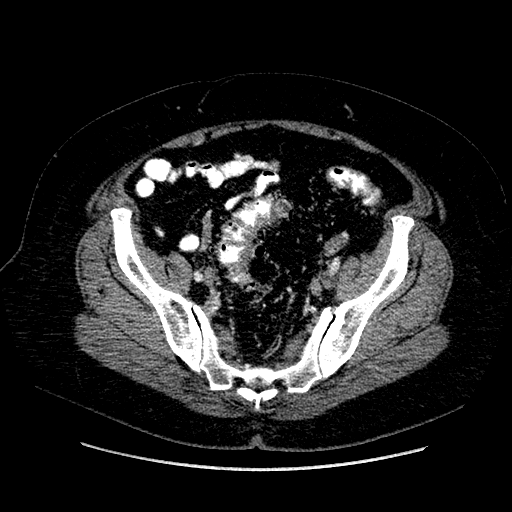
Contrast-enhanced CT, axial slice, soft-tissue window (W 300, L 70).
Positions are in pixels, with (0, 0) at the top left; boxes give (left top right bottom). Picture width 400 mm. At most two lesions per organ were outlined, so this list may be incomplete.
Selected for measurement:
- Left pelvic lymph node: 1.0 cm in short axis, about 50 HU; box (322 276 335 289)